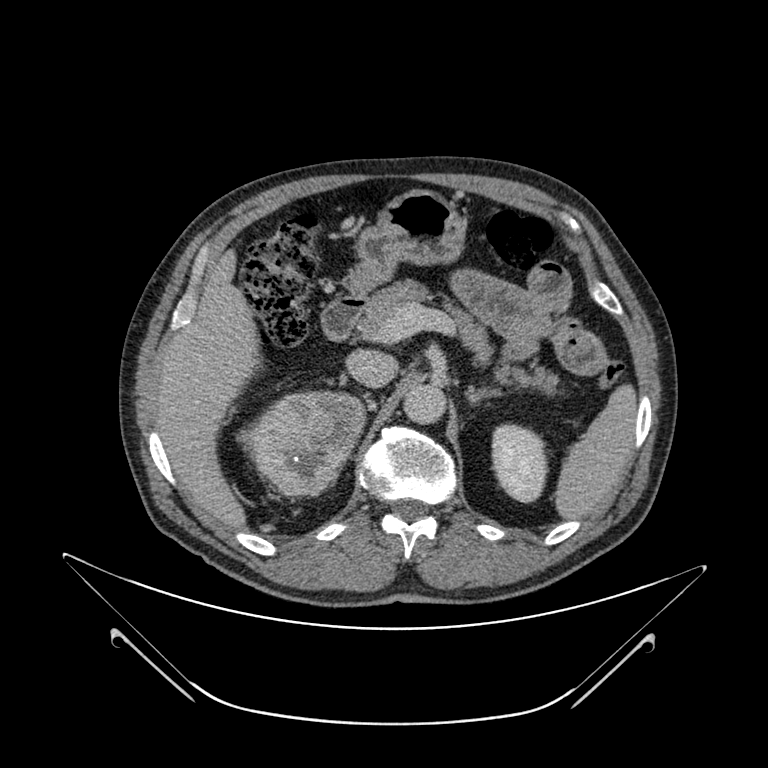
Picture 1: Axial slice of a venous-phase CT, soft-tissue window (W 400, L 50).
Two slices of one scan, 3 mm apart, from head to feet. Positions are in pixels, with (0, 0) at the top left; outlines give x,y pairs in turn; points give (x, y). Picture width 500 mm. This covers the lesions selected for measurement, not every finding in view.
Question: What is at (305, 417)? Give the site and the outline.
Answer: Outlined region in the right kidney, 8.6 × 6.7 cm, about 70 HU; outline (337,390,354,393,364,402,365,415,333,484,315,495,296,497,265,483,239,444,240,429,263,411,297,393).
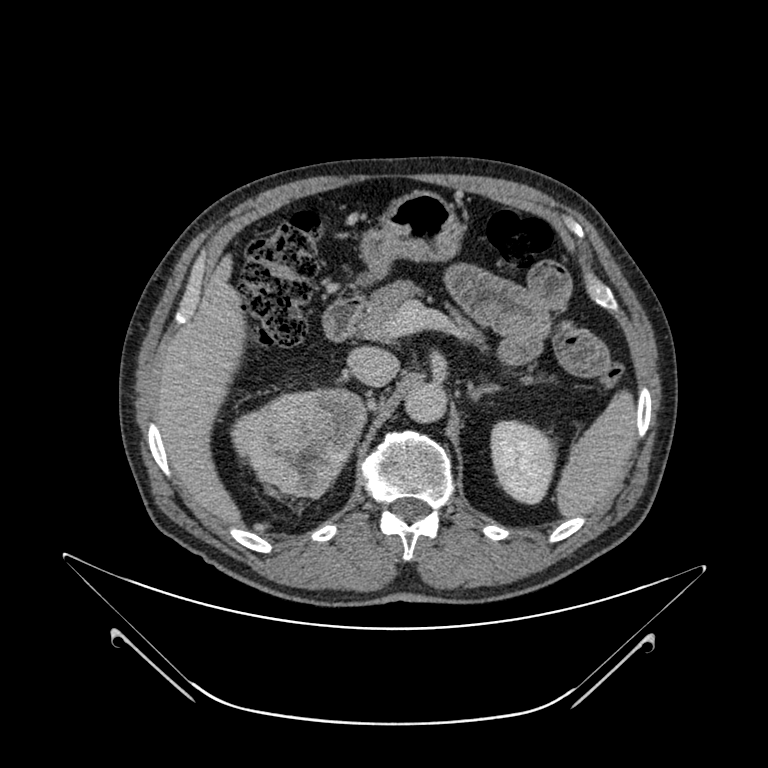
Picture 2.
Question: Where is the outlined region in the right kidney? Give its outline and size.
Answer: Outline (338,388,353,392,364,399,367,410,366,420,353,447,329,486,313,497,287,496,266,487,236,453,231,441,232,428,239,418,289,392), 9.2 × 7.0 cm, about 75 HU.